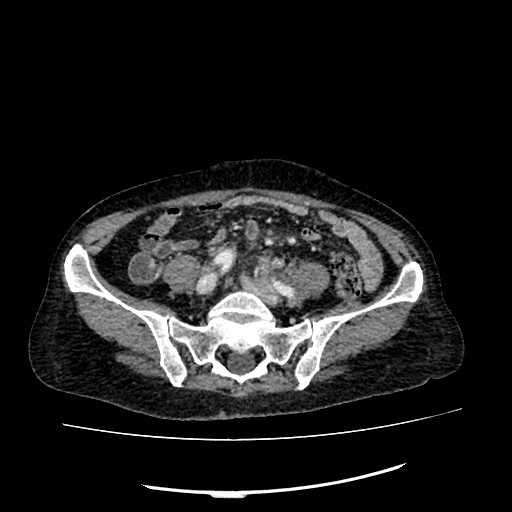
Picture 1: Axial slice of a contrast-enhanced CT, soft-tissue window (W 360, L 60).
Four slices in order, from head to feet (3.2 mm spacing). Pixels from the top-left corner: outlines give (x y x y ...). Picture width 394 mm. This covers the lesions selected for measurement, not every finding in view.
The outer part of the pelvic mass is seen (2.3 × 1.5 cm); outline (260 257 279 258 284 261 285 263 284 266 271 271 264 278 261 278 259 276 258 272 258 260).
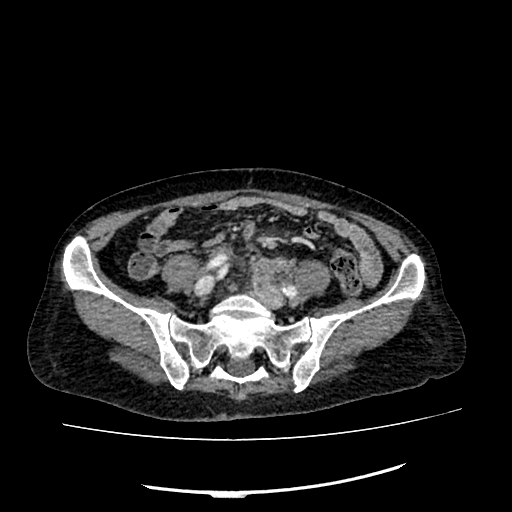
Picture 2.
The edge of the pelvic mass is seen (3.3 × 2.1 cm); outline (260 258 283 258 287 259 289 263 288 269 275 274 271 288 265 290 258 290 255 289 253 282 253 273 257 262).
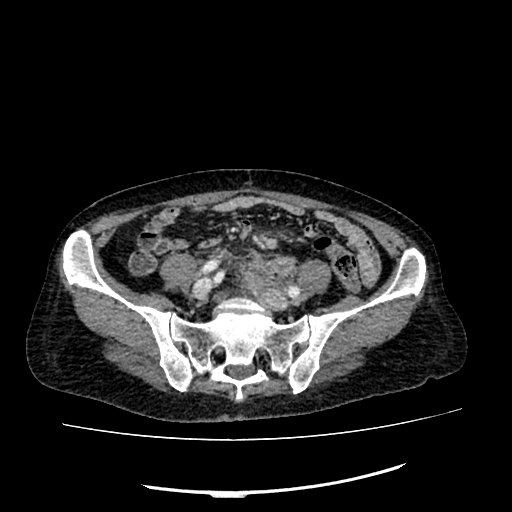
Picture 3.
The edge of the pelvic mass is seen (4.2 × 2.7 cm); outline (254 255 264 260 282 256 290 258 293 261 292 270 274 278 266 294 258 296 249 292 246 274 249 262).
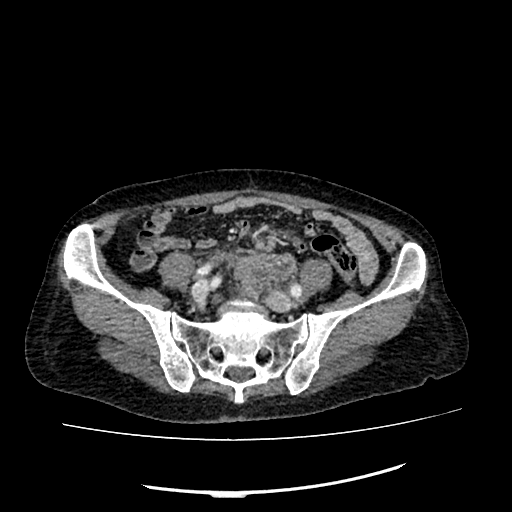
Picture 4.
The picture shows a pelvic mass, 4.8 cm in long axis, mean 65 HU; outline (247 250 282 253 293 257 295 267 289 277 270 284 260 297 250 298 240 289 234 262 238 253).